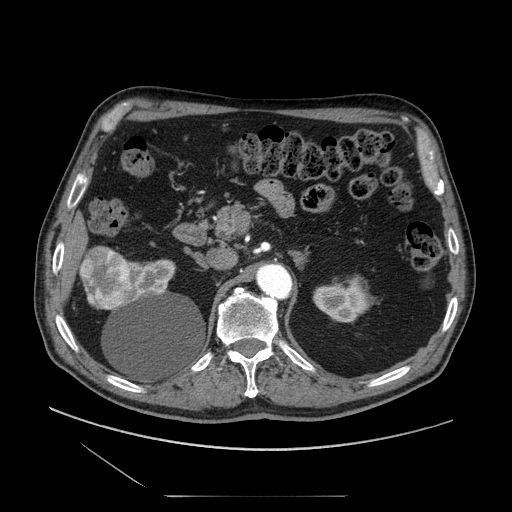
Picture 1: Axial slice of an arterial-phase CT, soft-tissue window.
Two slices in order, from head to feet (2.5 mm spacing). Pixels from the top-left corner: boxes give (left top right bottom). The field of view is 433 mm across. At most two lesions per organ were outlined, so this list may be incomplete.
Lesions selected for measurement: The picture shows a right renal mass, 55 × 43 mm; box (79 245 131 309). The picture shows a lesion in the left adrenal gland, 18 × 11 mm; box (292 251 305 270).
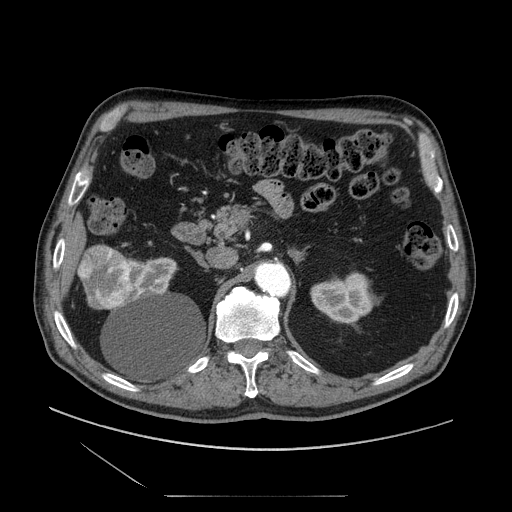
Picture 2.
Right renal mass: 56 × 43 mm; box (78 244 132 309). The picture shows a lesion in the left adrenal gland, 12 mm in long axis; box (293 251 301 264).
The right renal mass proved to be clear cell RCC.